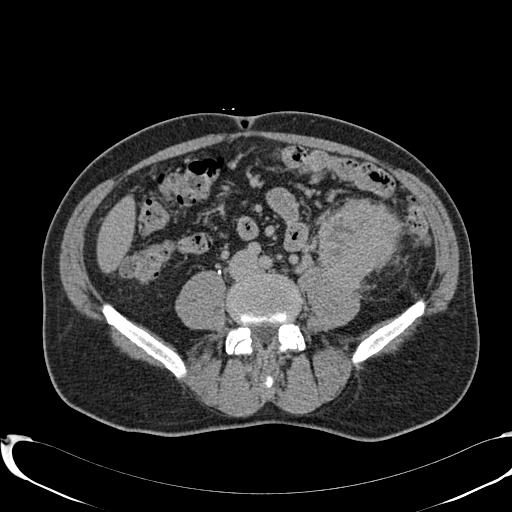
Contrast-enhanced CT (delayed phase), axial slice, soft-tissue window (W 400, L 40), mean of 3 thin slices.
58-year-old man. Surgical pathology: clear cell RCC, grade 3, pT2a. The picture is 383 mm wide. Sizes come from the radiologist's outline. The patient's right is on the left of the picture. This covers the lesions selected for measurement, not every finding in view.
- Region outlined for the tumor in the left kidney: 68 mm in long axis, averaging 65 HU